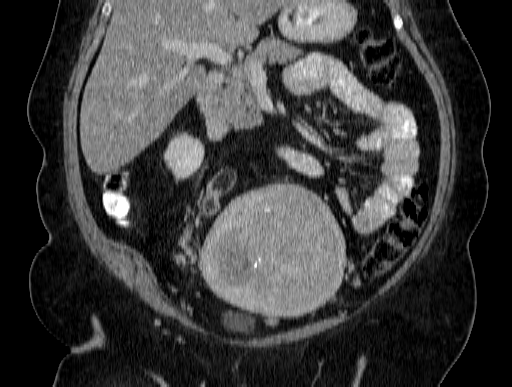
Coronal reformat of a contrast-enhanced CT, soft-tissue window.
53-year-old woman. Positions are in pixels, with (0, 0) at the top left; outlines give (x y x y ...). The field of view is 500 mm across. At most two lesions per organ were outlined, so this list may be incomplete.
Tumor-bearing uterus: 14.4 cm in long axis; outline (287 181 307 188 323 200 338 230 346 256 342 281 329 300 304 315 278 318 272 325 260 314 249 312 222 300 205 281 199 263 210 228 232 200 266 184).
The tumor in the uterus proved to be endometrioid adenocarcinoma of the endometrium.